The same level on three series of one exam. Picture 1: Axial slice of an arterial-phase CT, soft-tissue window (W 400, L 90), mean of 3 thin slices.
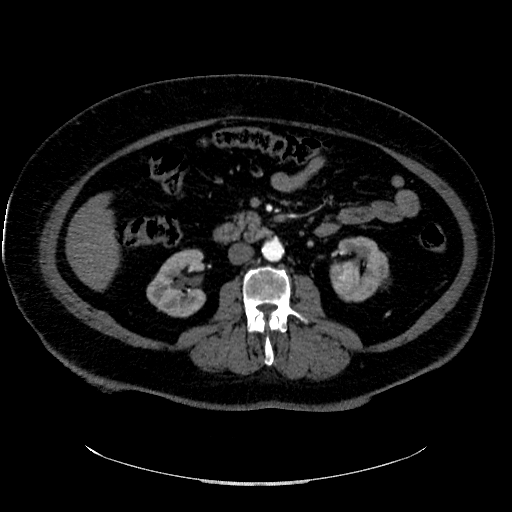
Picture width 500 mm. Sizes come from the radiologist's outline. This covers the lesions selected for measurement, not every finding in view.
FINDINGS: The picture shows a mass in the left kidney, 33 mm in long axis, averaging 105 HU.
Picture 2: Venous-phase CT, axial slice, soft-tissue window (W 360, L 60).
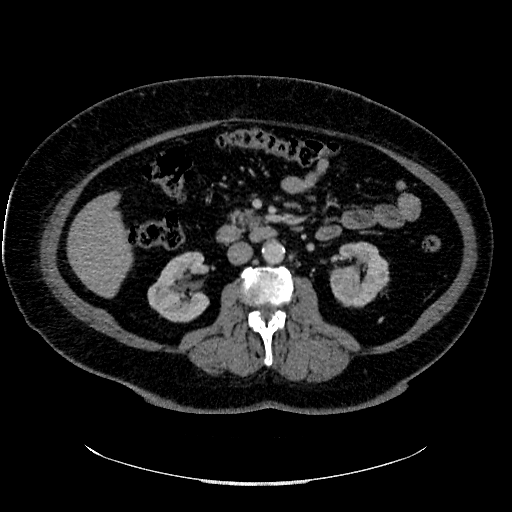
FINDINGS: The picture shows a mass in the left kidney, 35 × 27 mm, averaging 75 HU.
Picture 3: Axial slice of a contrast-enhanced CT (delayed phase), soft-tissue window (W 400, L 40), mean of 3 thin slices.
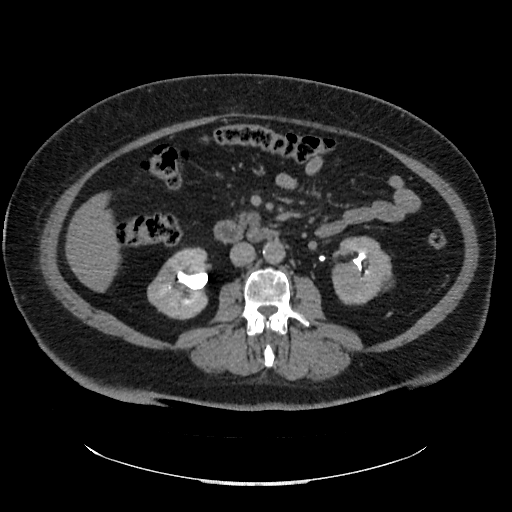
FINDINGS: A mass in the left kidney is seen (32 mm in long axis, averaging 50 HU).
Mean attenuation of the mass in the left kidney: 105 HU on picture 1 (arterial phase), 75 HU on picture 2 (venous phase) and 50 HU on picture 3 (delayed phase).
IMPRESSION: Tissue diagnosis of the mass in the left kidney: renal cell carcinoma of the clear cell type.